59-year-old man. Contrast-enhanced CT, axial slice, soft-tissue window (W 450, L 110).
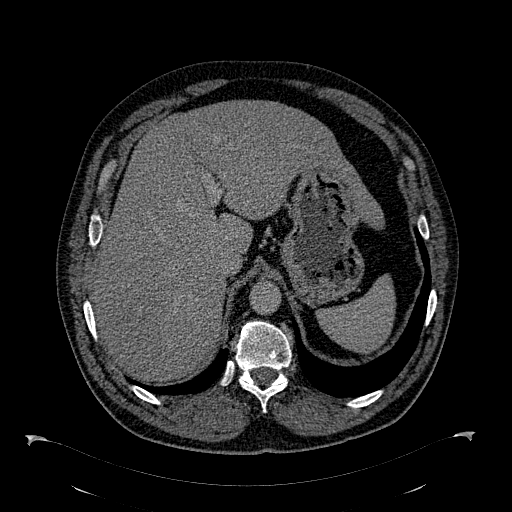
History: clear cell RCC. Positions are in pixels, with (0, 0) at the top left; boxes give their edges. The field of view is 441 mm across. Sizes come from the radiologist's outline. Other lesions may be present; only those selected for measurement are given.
Lesion in the spine: 8 × 6 mm; box (left=277, top=352, right=285, bottom=360).